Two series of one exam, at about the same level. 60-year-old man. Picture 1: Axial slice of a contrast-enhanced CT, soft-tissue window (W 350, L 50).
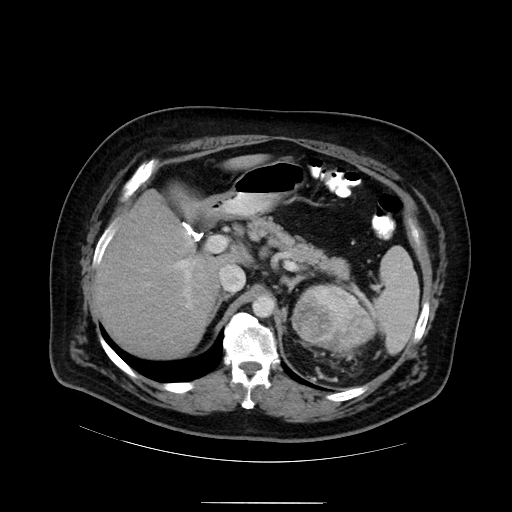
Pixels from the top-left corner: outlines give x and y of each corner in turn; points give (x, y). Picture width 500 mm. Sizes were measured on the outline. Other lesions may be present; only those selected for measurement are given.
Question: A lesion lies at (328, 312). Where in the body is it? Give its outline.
Answer: Left renal mass, 84 × 62 mm, mean 85 HU; <outline>330 284 352 295 366 311 374 326 373 336 345 354 314 344 301 337 292 326 292 315 297 300 308 288</outline>.
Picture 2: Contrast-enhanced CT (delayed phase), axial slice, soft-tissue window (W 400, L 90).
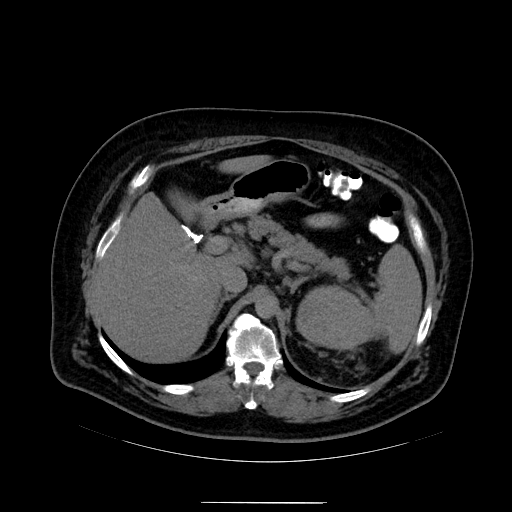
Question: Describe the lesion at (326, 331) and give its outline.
Answer: Left renal mass, 83 × 60 mm, about 65 HU; <outline>319 286 341 287 353 293 372 312 379 324 379 332 375 339 348 350 313 343 300 335 296 325 303 296</outline>.
The left renal mass measures 85 HU on picture 1 and 65 HU on picture 2 (delayed phase).
Pathology of the left renal mass: renal cell carcinoma of the clear cell type.